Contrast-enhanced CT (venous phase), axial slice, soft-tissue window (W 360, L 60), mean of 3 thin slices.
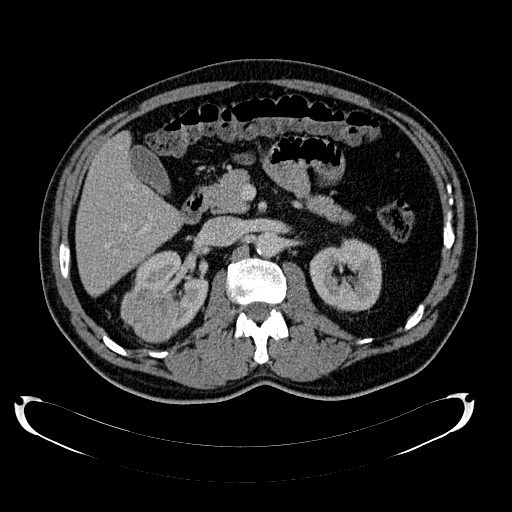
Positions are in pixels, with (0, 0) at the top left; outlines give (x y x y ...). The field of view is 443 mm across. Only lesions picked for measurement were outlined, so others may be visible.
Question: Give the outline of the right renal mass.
Answer: Outline (133 290 153 292 175 299 177 310 171 334 167 339 147 341 123 321 120 308 126 292), 53 × 44 mm, averaging 75 HU.
The right renal mass proved to be clear cell renal cell carcinoma.